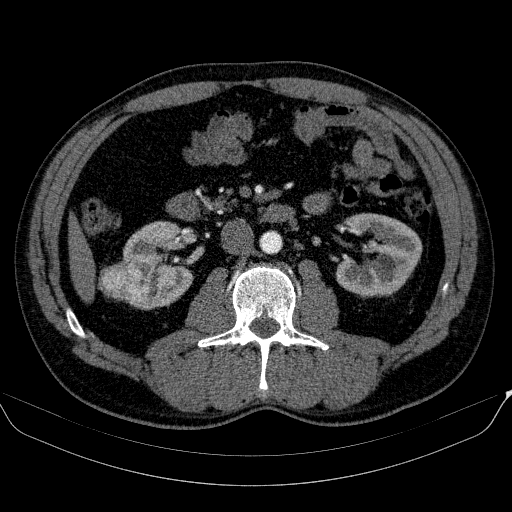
Picture 1: Axial slice of an arterial-phase CT, soft-tissue window (W 400, L 90).
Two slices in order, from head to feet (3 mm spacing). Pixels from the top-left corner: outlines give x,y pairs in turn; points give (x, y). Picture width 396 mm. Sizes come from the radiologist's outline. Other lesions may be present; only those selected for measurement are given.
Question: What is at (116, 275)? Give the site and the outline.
Answer: Right renal mass, 31 mm in long axis; outline (119,263,134,270,137,277,137,283,130,295,116,302,107,299,98,282,104,266,108,264).
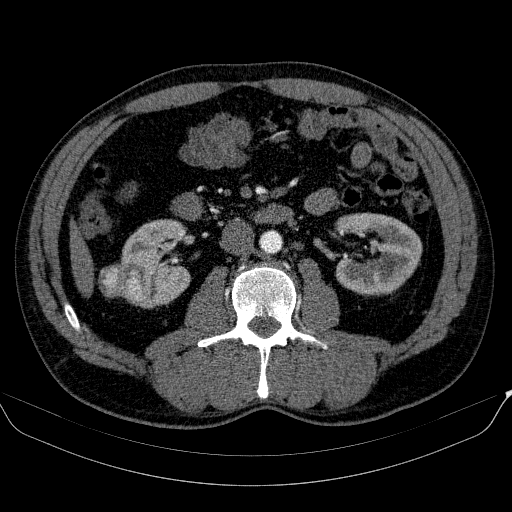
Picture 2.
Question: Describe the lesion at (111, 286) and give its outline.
Answer: Right renal mass, 28 × 26 mm; outline (111,264,119,264,131,272,133,279,130,288,126,294,118,298,111,299,107,298,101,289,99,285,99,277,102,269,105,266).
Tissue diagnosis of the right renal mass: renal cell carcinoma of the clear cell type.